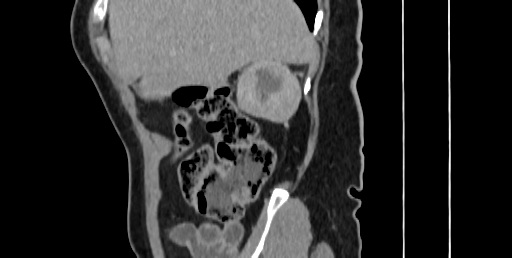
TECHNIQUE: Sagittal reformat of a delayed-phase CT, soft-tissue window (W 400, L 50).
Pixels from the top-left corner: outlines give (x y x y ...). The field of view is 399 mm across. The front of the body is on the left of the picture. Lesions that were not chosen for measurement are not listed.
FINDINGS: The picture shows a right renal mass, 5.4 × 5.0 cm; outline (258 58 277 58 299 83 298 103 291 116 282 122 251 115 239 107 236 93 238 79 242 69).
IMPRESSION: Tissue diagnosis of the right renal mass: clear cell RCC.